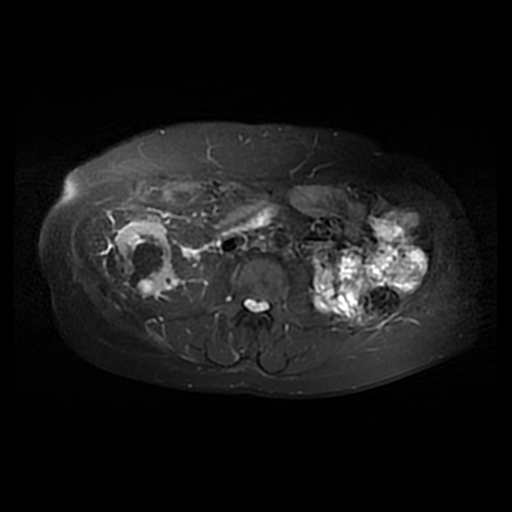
Fat-suppressed T2-weighted MRI, axial slice.
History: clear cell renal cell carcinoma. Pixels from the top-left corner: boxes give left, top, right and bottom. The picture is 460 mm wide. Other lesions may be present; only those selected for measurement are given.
- Outlined region in the right kidney: <box>137 277 159 294</box>